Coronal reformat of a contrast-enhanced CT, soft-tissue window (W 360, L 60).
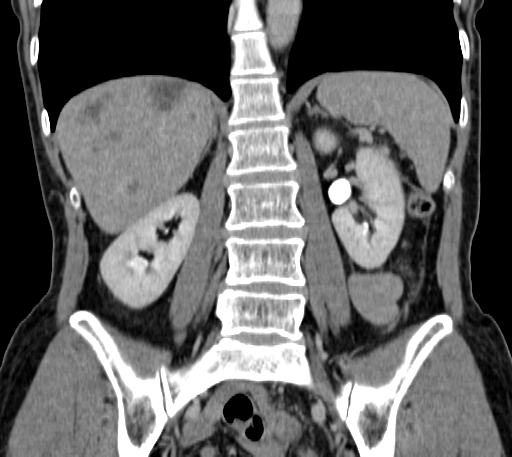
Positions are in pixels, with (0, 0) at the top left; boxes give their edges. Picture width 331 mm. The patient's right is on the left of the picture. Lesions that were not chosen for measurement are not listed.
[{"finding": "mass in the liver", "details": "2.8 × 1.9 cm", "box": "(left=145, top=79, right=188, bottom=108)"}]